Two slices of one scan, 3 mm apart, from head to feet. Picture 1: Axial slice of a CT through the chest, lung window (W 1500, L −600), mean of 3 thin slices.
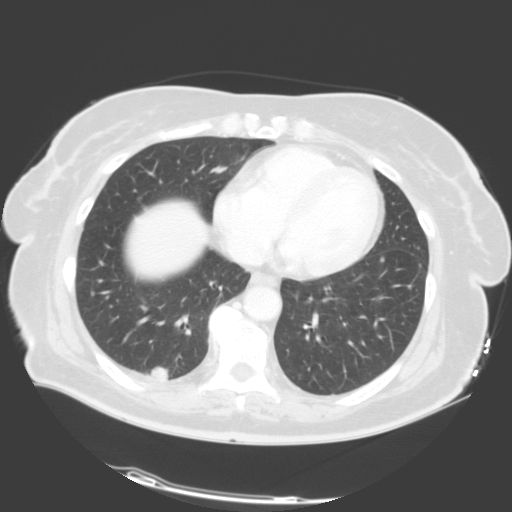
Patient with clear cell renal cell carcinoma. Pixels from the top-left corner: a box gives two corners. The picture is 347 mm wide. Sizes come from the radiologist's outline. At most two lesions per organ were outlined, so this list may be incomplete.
- Right pulmonary lesion: 11 × 8 mm; box x1=152 y1=367 x2=167 y2=378
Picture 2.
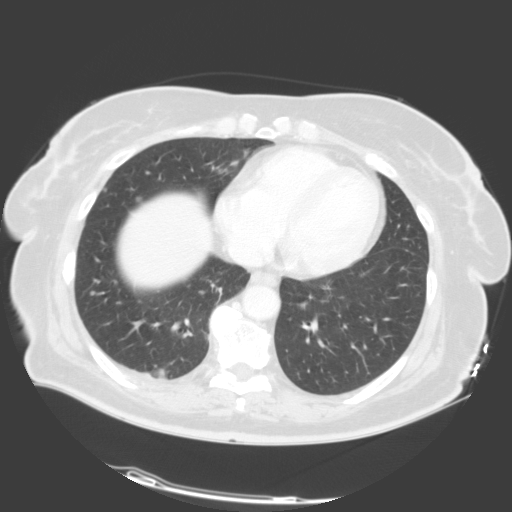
- Outer part of the right pulmonary lesion: 5 mm in long axis; box x1=158 y1=369 x2=164 y2=375